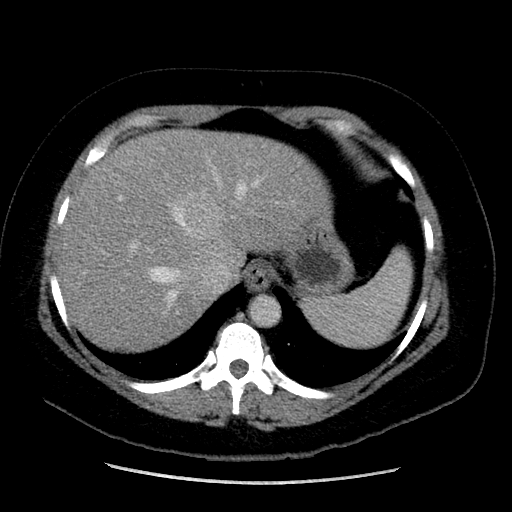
Axial slice of a contrast-enhanced CT, soft-tissue window (W 300, L 70).
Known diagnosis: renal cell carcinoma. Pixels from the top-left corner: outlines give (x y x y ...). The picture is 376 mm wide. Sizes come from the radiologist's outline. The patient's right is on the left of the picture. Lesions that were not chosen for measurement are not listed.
[{"finding": "hepatic mass", "details": "3.6 × 3.2 cm, mean 100 HU", "outline": "(194 191 210 191 226 198 226 216 224 222 212 229 203 231 192 230 186 227 183 216 183 206 186 198)"}]